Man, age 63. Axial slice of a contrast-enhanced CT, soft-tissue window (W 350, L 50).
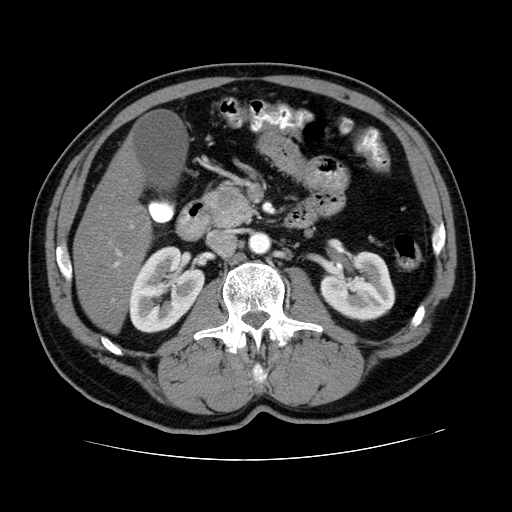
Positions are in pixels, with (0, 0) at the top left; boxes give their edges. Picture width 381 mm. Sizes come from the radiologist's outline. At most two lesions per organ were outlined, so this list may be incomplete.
[{"finding": "mass in the head of the pancreas", "details": "20 mm in long axis", "box": "(left=215, top=187, right=239, bottom=211)"}]
Pathology of the mass in the head of the pancreas: pancreatic ductal adenocarcinoma.